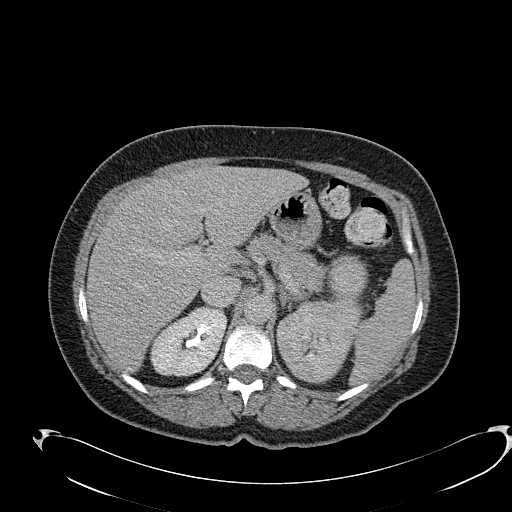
Picture 1: CT, axial slice, soft-tissue window (W 400, L 40).
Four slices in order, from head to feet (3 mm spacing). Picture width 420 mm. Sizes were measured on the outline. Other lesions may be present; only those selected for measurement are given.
FINDINGS: The outer part of the tumor in the left kidney is seen (47 mm in long axis).
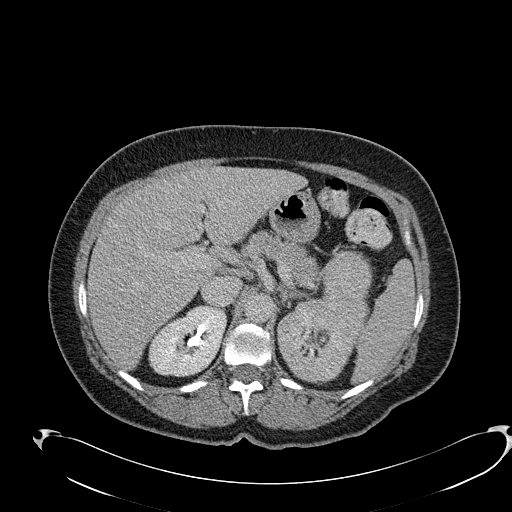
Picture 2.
FINDINGS: The outer part of the tumor in the left kidney is seen (62 × 40 mm).
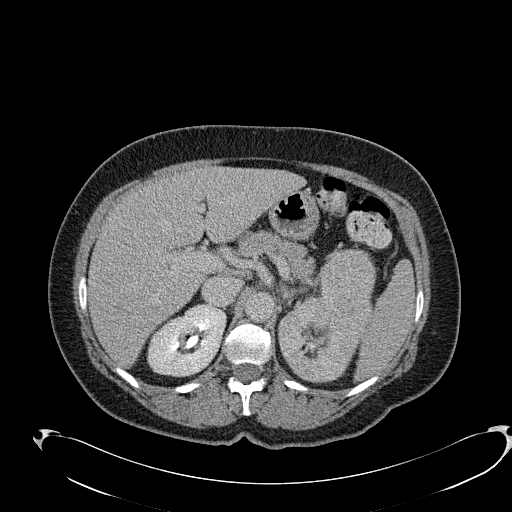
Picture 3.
FINDINGS: The picture shows the edge of the tumor in the left kidney, 66 × 47 mm.
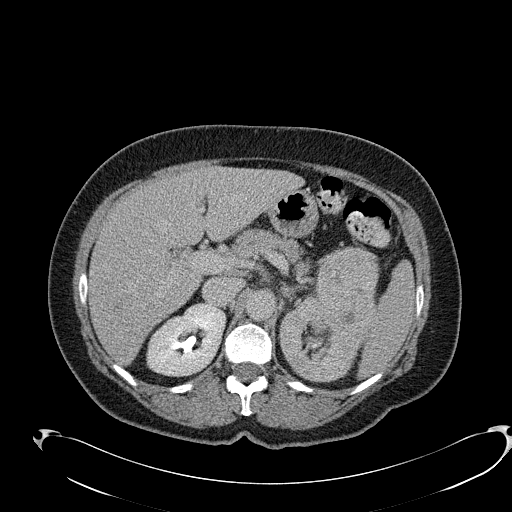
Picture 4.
FINDINGS: Tumor in the left kidney: 74 × 52 mm, about 85 HU.
IMPRESSION: Pathology of the tumor in the left kidney: clear cell RCC.